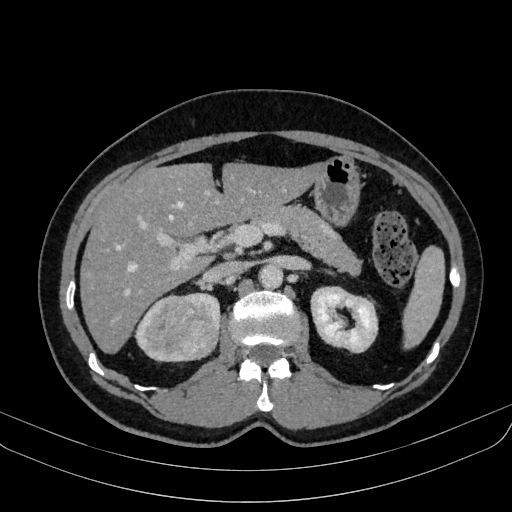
Picture 1: Axial slice of a contrast-enhanced CT (venous phase), soft-tissue window (W 350, L 50).
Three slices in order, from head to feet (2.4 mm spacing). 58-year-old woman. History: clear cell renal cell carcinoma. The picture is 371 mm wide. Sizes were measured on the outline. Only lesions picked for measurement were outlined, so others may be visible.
FINDINGS:
1. A right renal mass (no. 1) is seen (2.3 cm in long axis, mean 90 HU).
2. Edge of the right renal mass (no. 2): 3.1 × 2.4 cm.
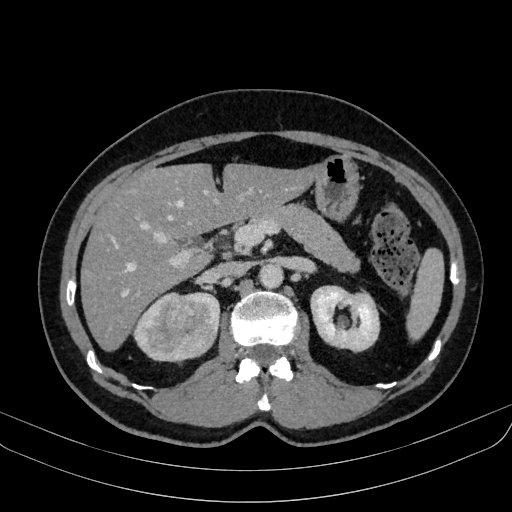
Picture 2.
FINDINGS:
1. A right renal mass (no. 1) is seen (2.4 cm in long axis, about 90 HU).
2. Edge of the right renal mass (no. 2): 2.5 cm in long axis.
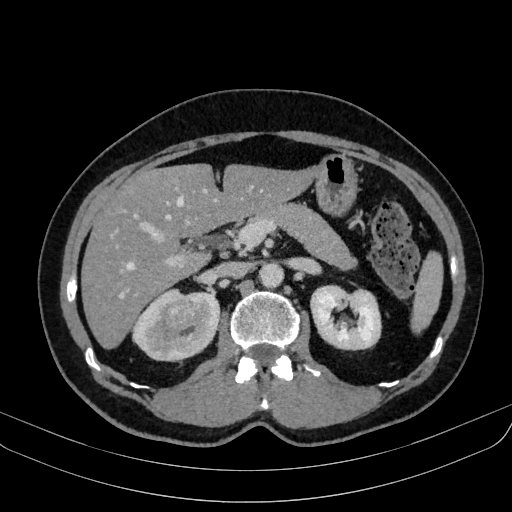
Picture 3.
FINDINGS:
1. The picture shows a right renal mass (no. 1), 2.4 × 2.2 cm, averaging 90 HU.
2. The outer part of the right renal mass (no. 2) is seen (1.5 cm in long axis).